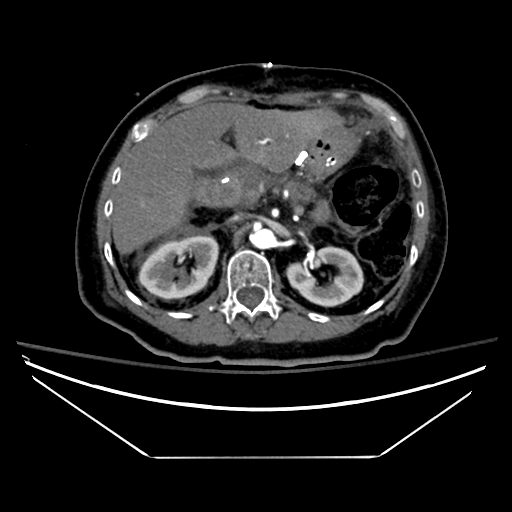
Picture 1: Contrast-enhanced CT, axial slice, soft-tissue window.
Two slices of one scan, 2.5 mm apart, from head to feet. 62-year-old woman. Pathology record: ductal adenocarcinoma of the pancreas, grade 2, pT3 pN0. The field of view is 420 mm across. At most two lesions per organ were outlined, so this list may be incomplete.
Measured lesion:
- Tumor in the head of the pancreas: 22 × 14 mm
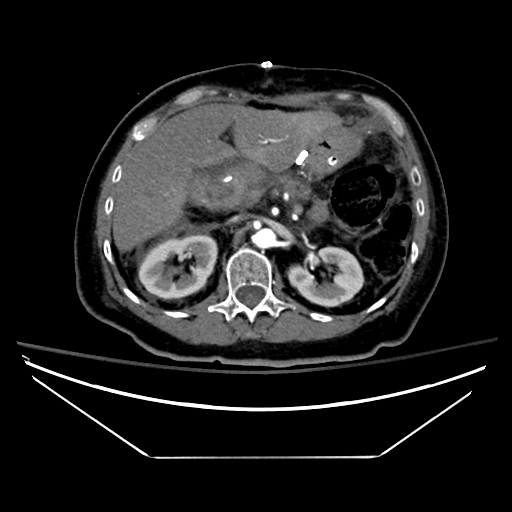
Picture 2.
- Tumor in the head of the pancreas: 23 × 17 mm